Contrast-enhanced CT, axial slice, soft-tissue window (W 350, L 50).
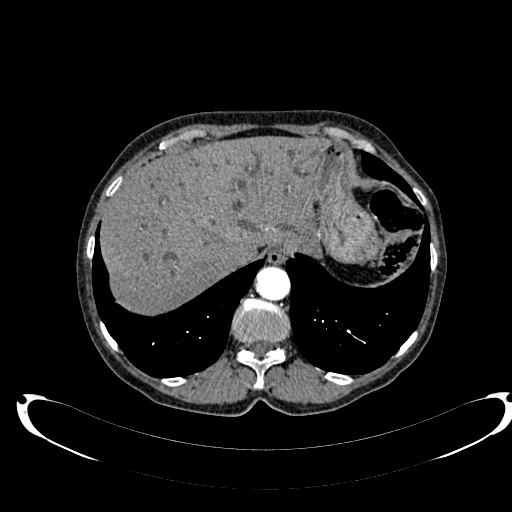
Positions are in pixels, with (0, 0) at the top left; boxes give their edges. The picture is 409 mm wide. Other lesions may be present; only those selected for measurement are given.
The picture shows a hepatic lesion, 12 × 11 mm; box (left=231, top=200, right=243, bottom=212).